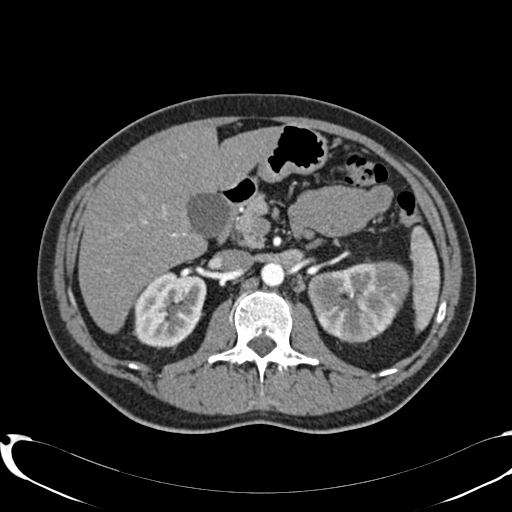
Picture 1: Axial slice of a contrast-enhanced CT (arterial phase), soft-tissue window (W 400, L 40), mean of 3 thin slices.
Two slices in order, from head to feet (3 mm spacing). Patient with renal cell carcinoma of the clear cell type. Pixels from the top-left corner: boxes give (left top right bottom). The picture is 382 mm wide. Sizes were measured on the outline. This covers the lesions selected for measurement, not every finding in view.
The picture shows a retroperitoneal lymph node, 11 mm in short axis, averaging 25 HU; box (290 279 305 292). The outer part of the outlined region in the left kidney is seen (43 mm in long axis); box (367 260 408 317).
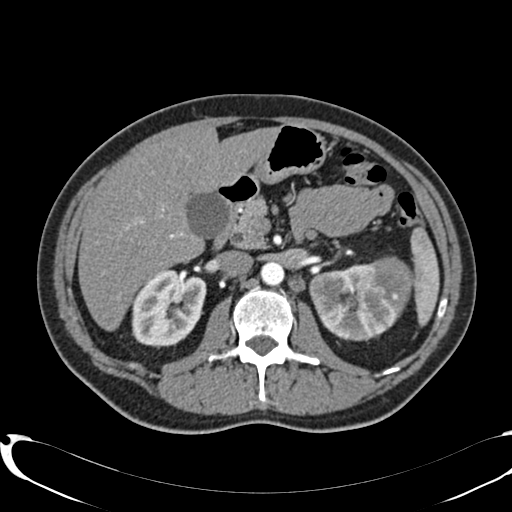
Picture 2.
The picture shows a retroperitoneal lymph node, 16 × 12 mm, about 45 HU; box (287 277 306 292). The outer part of the outlined region in the left kidney is seen (50 mm in long axis); box (365 256 410 320).